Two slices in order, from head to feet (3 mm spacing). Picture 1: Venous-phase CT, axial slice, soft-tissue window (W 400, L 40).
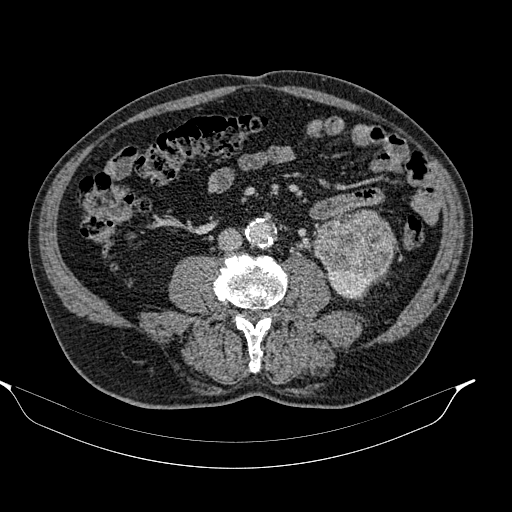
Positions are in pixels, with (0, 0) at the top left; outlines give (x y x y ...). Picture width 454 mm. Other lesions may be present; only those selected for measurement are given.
FINDINGS: Mass in the left kidney: 7.2 × 6.1 cm; outline (368 210 377 213 389 224 394 237 392 256 386 271 372 278 361 278 326 268 316 254 314 244 321 225 349 212).
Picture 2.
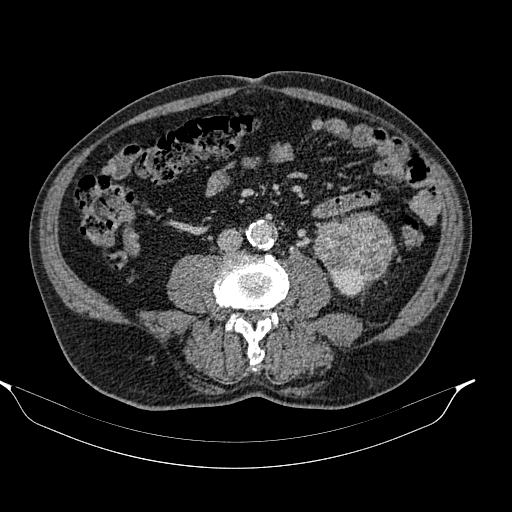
FINDINGS: Mass in the left kidney: 7.1 × 6.2 cm; outline (368 211 375 214 387 227 391 236 391 254 384 271 374 277 360 277 331 270 324 266 315 251 318 227 335 219).
IMPRESSION: Tissue diagnosis of the mass in the left kidney: clear cell RCC.